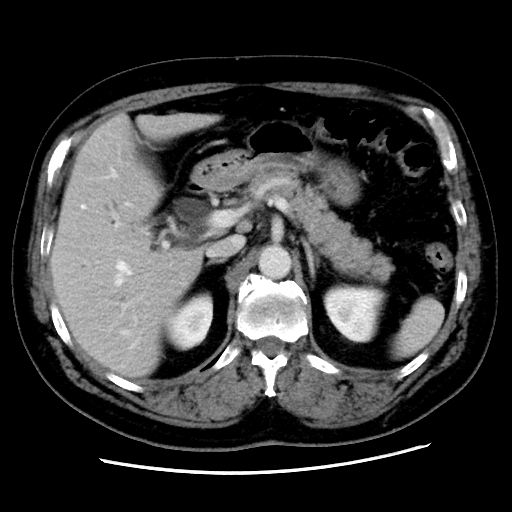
Picture 1: Contrast-enhanced CT, axial slice, soft-tissue window.
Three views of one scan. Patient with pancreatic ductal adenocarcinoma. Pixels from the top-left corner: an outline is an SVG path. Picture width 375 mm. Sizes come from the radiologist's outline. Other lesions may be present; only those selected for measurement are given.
Selected for measurement: A perihepatic lymph node is seen (1.3 × 1.0 cm); outline M243 219H246L251 224L252 229L251 231L237 232L235 230V225Z.
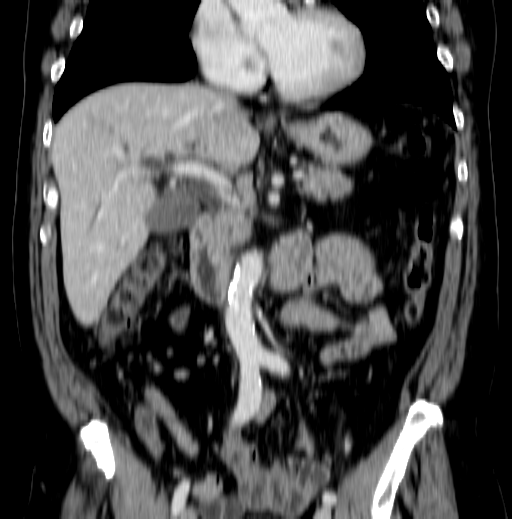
Picture 2: Contrast-enhanced CT, coronal reformat, soft-tissue window (W 300, L 70).
Perihepatic lymph node: 3.8 × 1.4 cm; outline M247 167L250 168L253 187L260 199L253 217H251L248 205L243 203L236 193L235 182L241 176L244 168Z.
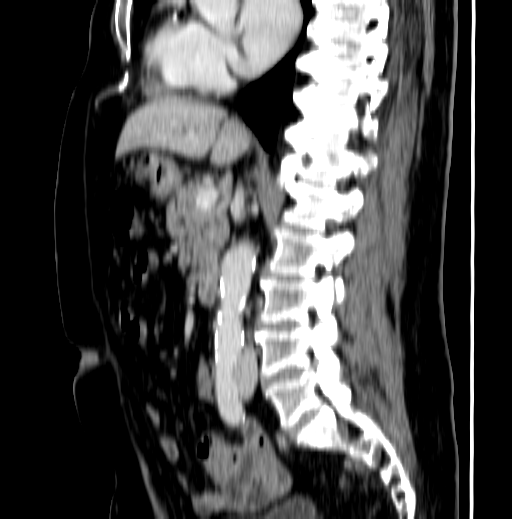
Picture 3: Sagittal reformat of a contrast-enhanced CT, soft-tissue window.
A perihepatic lymph node is seen (2.8 × 1.0 cm); outline M228 167L230 168L232 175V193L230 201L226 204L224 203L219 183L223 176L225 168Z.
In three dimensions the perihepatic lymph node is 1.5 × 1.0 cm across and 3.8 cm from top to bottom, with a volume near 2.3 mL.